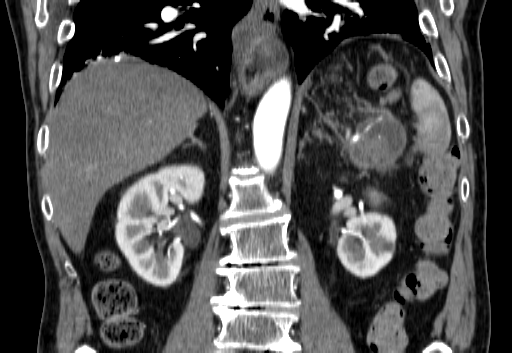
TECHNIQUE: Arterial-phase CT, coronal reformat, soft-tissue window (W 360, L 60).
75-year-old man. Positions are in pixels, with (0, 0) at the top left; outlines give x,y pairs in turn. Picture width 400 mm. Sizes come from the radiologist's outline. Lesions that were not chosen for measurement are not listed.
FINDINGS: A tumor in the pancreas is seen (5.1 × 4.6 cm); outline (370,115,395,115,407,133,405,145,395,160,397,165,400,167,388,173,380,173,354,165,350,162,353,159,346,150,346,146,359,139,357,123).